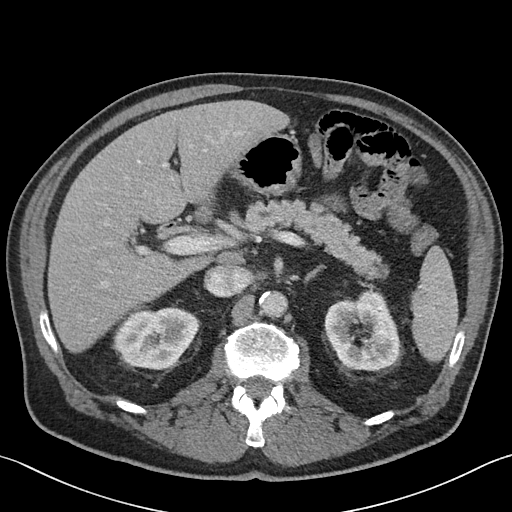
Picture 1: Axial slice of a CT, soft-tissue window (W 400, L 40).
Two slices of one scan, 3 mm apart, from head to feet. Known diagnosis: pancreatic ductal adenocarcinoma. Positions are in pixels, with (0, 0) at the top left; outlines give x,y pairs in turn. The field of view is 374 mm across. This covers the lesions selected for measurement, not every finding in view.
FINDINGS: The picture shows a peripancreatic lymph node, 11 mm in short axis, averaging 60 HU; outline (227,252,243,257,246,259,246,261,245,264,233,267,226,266,213,260,208,260,207,258,209,254,212,253).
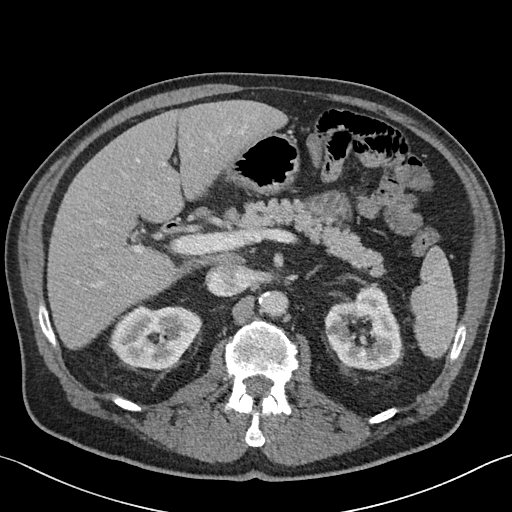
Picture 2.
FINDINGS: A peripancreatic lymph node is seen (39 × 11 mm, about 65 HU); outline (221,252,239,258,245,257,246,261,240,265,219,266,194,257,204,253).